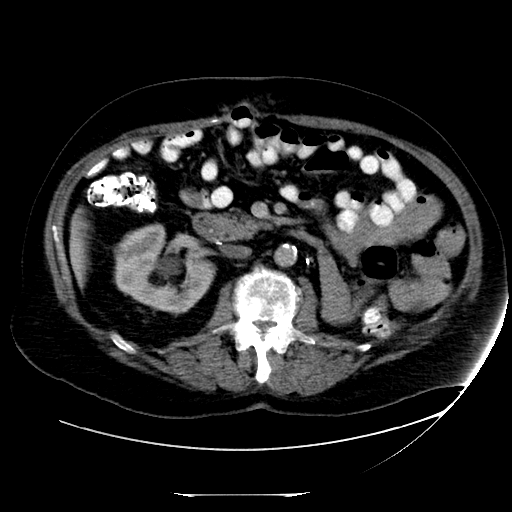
Picture 1: Contrast-enhanced CT, axial slice, soft-tissue window (W 300, L 70).
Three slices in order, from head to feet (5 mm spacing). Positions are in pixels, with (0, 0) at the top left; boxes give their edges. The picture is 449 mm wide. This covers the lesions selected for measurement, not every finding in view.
FINDINGS: A mass in the right kidney is seen (1.0 × 0.9 cm, about 45 HU); box (left=113, top=246, right=123, bottom=255).
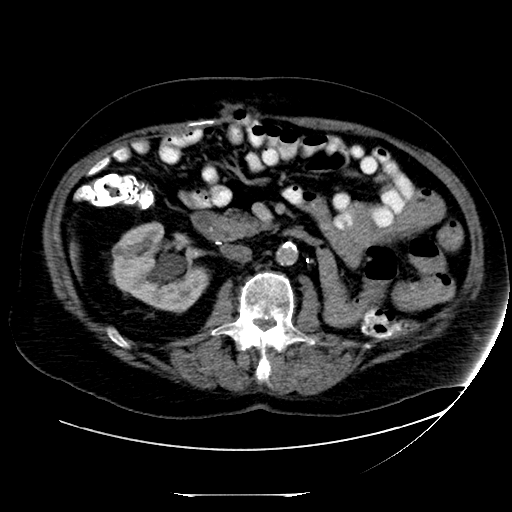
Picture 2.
FINDINGS: Mass in the right kidney: 1.2 cm in long axis, averaging 50 HU; box (left=112, top=244, right=125, bottom=257).
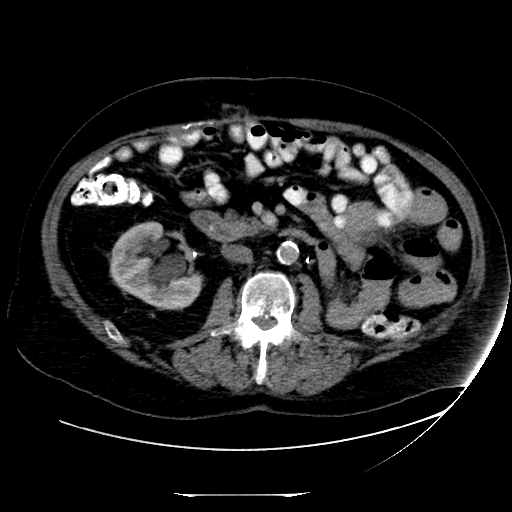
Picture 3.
FINDINGS: Mass in the right kidney: 0.9 cm in long axis, mean 75 HU; box (left=113, top=248, right=122, bottom=256).
IMPRESSION: Tissue diagnosis of the mass in the right kidney: clear cell RCC.